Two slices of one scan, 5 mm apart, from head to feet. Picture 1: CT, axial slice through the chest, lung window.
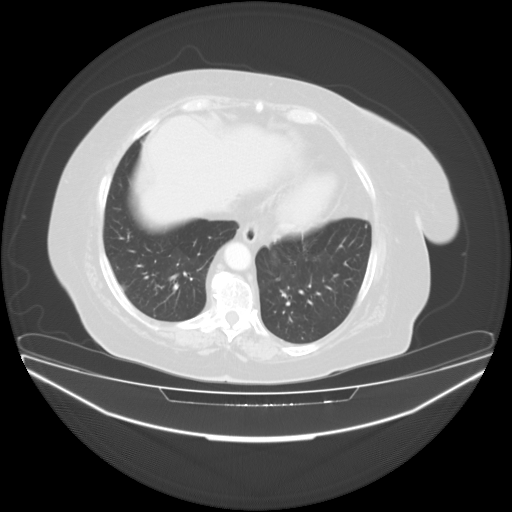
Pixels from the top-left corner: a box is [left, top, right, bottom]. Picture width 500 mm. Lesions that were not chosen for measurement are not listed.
The outer part of the right lung metastasis is seen (0.7 × 0.6 cm); box [121, 285, 127, 290].
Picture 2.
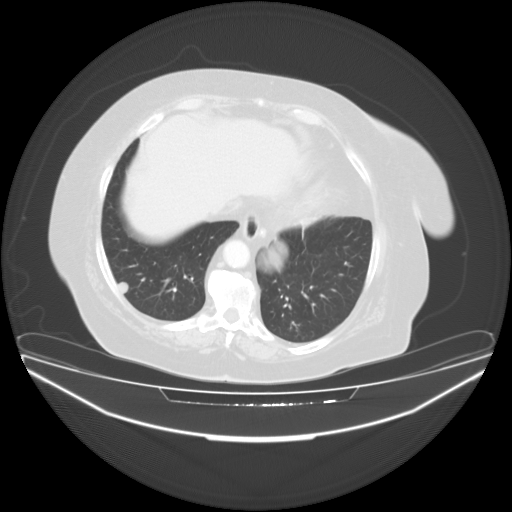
The picture shows a right lung metastasis, 1.2 × 1.1 cm; box [118, 282, 128, 293].